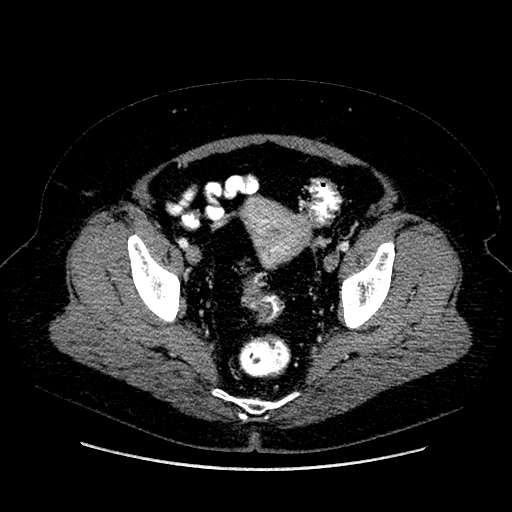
Picture 1: Contrast-enhanced CT, axial slice, soft-tissue window (W 300, L 70).
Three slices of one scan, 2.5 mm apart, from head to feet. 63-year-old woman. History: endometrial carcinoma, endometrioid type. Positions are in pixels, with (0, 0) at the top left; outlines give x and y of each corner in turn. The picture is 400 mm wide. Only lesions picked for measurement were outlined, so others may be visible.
- Edge of the region outlined for the tumor in the uterus: <outline>266 221 280 221 288 224 291 229 290 237 275 250 270 252 264 250 260 234 261 224</outline>
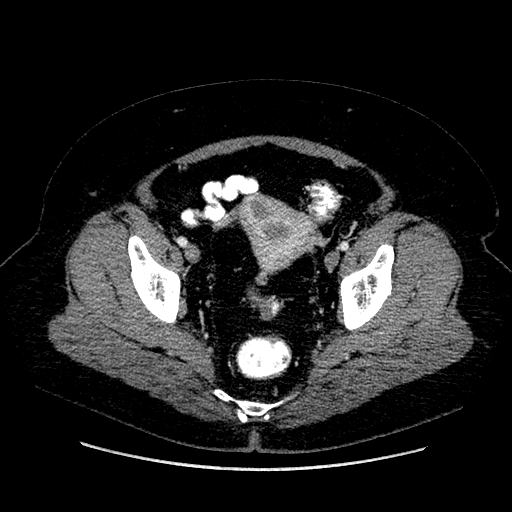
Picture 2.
- Outer part of the region outlined for the tumor in the uterus: <outline>253 198 264 199 277 216 296 229 295 239 277 252 267 252 261 245 256 225 247 210 248 203</outline>
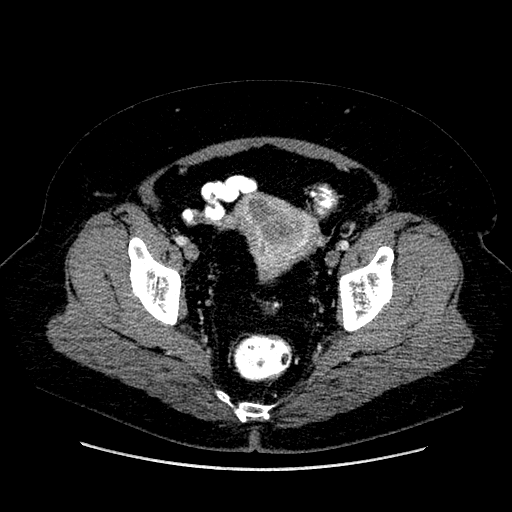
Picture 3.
- Region outlined for the tumor in the uterus: <outline>260 196 299 215 306 225 306 236 303 243 281 258 264 257 258 246 253 224 245 209 248 199</outline>